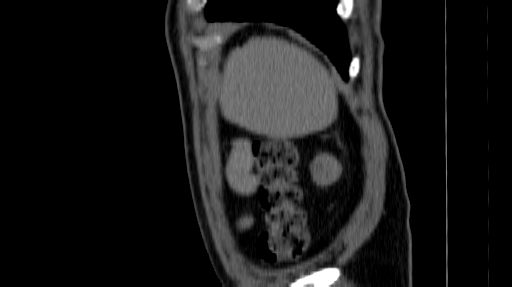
Sagittal reformat of a delayed-phase CT, soft-tissue window (W 450, L 110).
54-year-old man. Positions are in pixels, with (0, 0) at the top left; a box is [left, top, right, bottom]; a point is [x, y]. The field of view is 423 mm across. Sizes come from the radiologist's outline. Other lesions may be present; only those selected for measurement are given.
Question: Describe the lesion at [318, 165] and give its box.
Answer: Mass in the left kidney, 2.8 × 2.5 cm; box [311, 153, 341, 184].
Pathology of the mass in the left kidney: clear cell renal cell carcinoma.